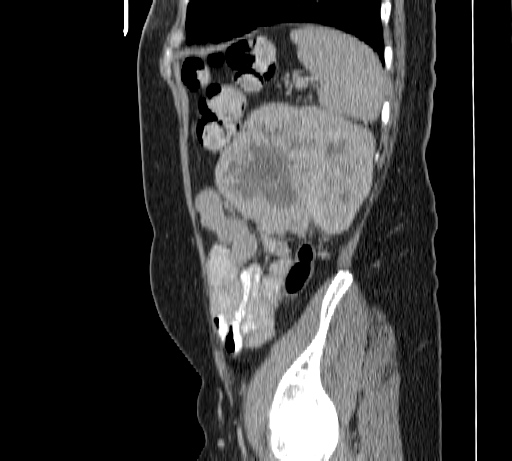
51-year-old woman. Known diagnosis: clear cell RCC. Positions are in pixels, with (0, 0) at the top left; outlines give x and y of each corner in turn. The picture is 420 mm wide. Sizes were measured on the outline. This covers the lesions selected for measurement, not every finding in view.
FINDINGS: A mass in the left kidney is seen (130 mm in long axis); <outline>284 102 290 106 319 106 364 136 370 150 372 170 362 203 353 214 344 219 310 219 304 233 281 229 275 233 266 233 256 229 252 220 235 211 220 193 215 181 217 162 234 136 246 130 245 122 249 114 264 103</outline>.
CT, sagittal reformat, soft-tissue window (W 400, L 40).